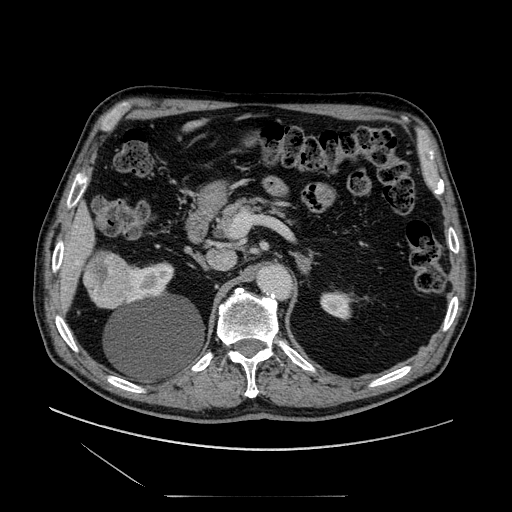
Contrast-enhanced CT (venous phase), axial slice, soft-tissue window.
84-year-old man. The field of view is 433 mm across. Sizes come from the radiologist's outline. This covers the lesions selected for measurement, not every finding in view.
A tumor in the right kidney is seen (50 × 41 mm). The picture shows a left adrenal lesion, 21 × 12 mm.
Pathology of the tumor in the right kidney: clear cell renal cell carcinoma.